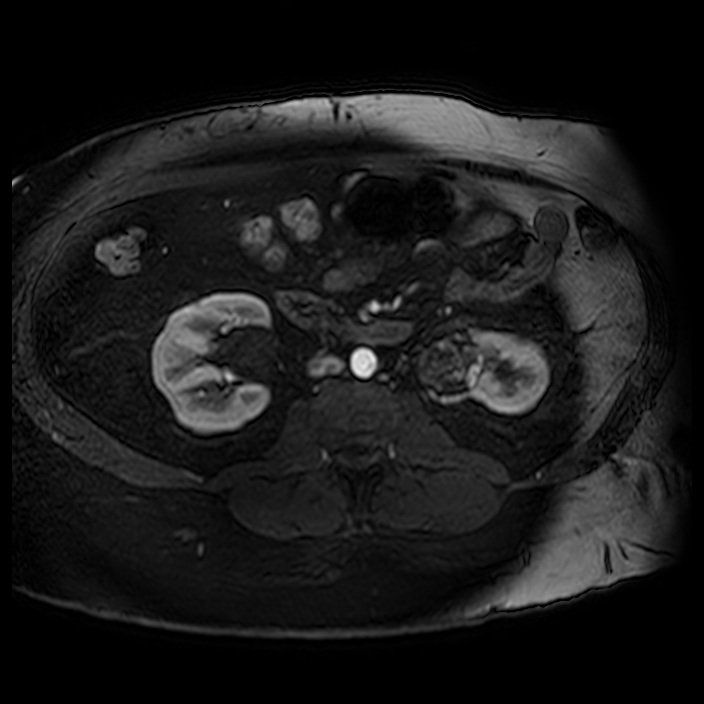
Picture 1: Axial slice of a post-contrast fat-suppressed T1-weighted MRI.
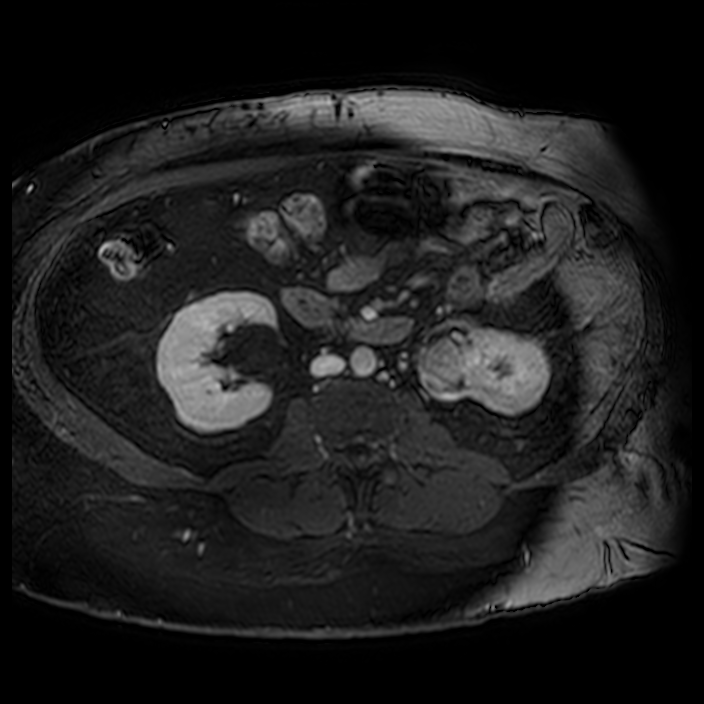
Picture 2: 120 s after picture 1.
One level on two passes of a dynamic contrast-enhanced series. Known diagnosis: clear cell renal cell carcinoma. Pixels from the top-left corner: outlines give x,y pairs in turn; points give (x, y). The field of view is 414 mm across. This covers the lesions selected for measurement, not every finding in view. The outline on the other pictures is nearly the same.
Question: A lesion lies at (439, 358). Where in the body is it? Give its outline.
Answer: Tumor in the left kidney, 52 × 36 mm; outline (455,316,467,316,476,322,480,331,478,365,468,390,463,396,441,399,425,390,419,377,419,351,425,336,436,325).
Signal of the tumor in the left kidney, relative to picture 1: 1.6× on picture 2.